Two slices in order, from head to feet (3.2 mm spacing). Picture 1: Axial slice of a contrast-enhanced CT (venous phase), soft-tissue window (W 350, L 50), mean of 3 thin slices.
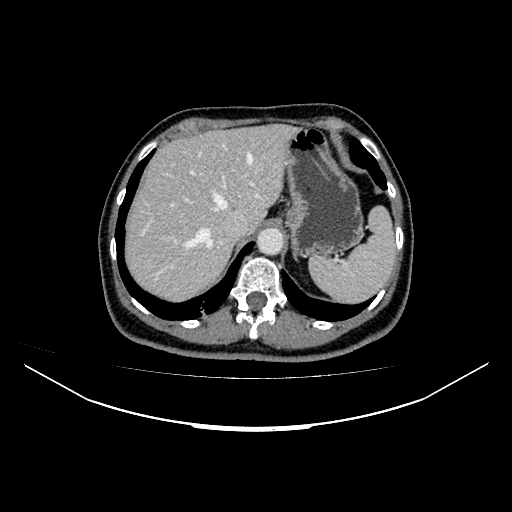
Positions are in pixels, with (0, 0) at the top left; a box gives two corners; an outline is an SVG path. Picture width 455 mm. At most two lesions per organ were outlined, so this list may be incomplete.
FINDINGS: Edge of the lesion in the left adrenal gland: 10 mm in long axis; box x1=292 y1=251 x2=298 y2=261.
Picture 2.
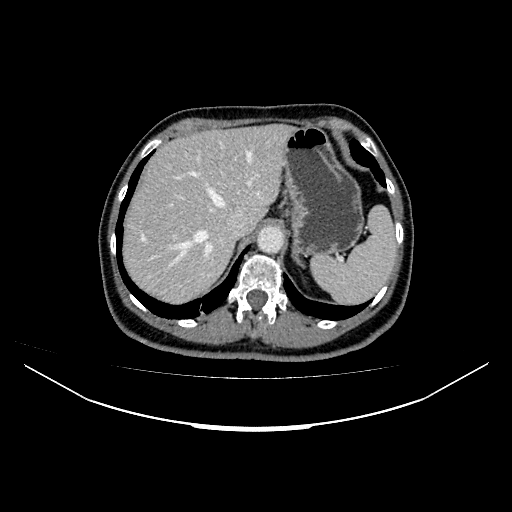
FINDINGS: Lesion in the left adrenal gland: 22 × 10 mm; outline M293 248L299 251L305 262L306 266L304 269L299 268L290 257L291 250Z.